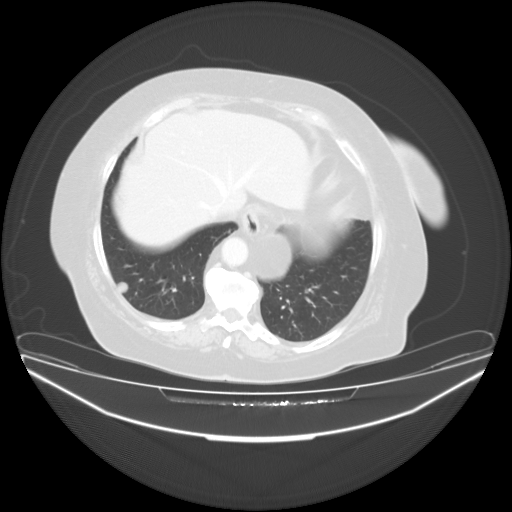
CT, axial slice through the chest, lung window (W 1500, L −600).
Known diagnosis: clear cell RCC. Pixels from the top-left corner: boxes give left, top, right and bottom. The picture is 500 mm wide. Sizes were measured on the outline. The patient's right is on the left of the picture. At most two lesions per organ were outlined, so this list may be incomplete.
- Metastasis in the right lung: 1.1 cm in long axis; <box>118 282 127 291</box>